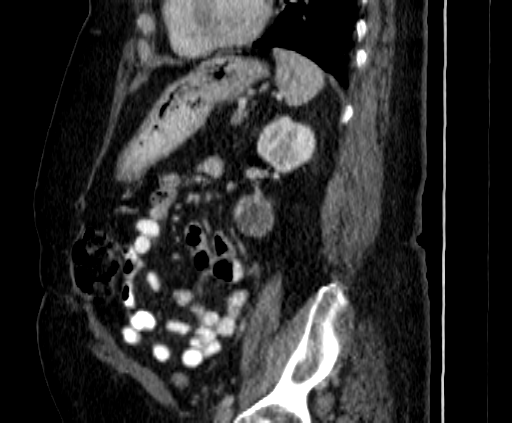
Contrast-enhanced CT, sagittal reformat, soft-tissue window (W 400, L 90).
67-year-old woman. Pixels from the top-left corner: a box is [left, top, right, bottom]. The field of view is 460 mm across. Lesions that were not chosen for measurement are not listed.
Mass in the left kidney: 42 × 37 mm, mean 55 HU; box [234, 192, 274, 238].
Pathology of the mass in the left kidney: clear cell RCC.